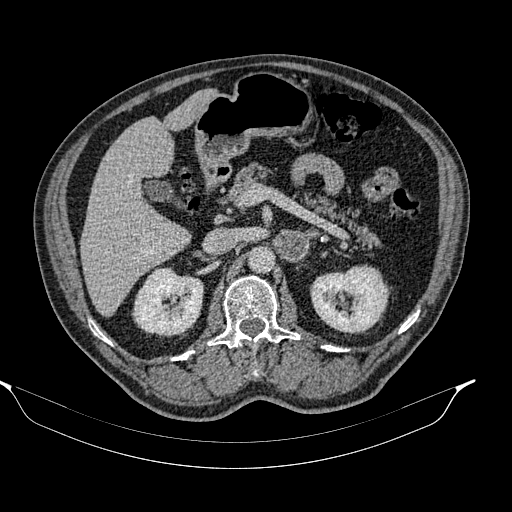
Picture 1: Axial slice of a contrast-enhanced CT (venous phase), soft-tissue window.
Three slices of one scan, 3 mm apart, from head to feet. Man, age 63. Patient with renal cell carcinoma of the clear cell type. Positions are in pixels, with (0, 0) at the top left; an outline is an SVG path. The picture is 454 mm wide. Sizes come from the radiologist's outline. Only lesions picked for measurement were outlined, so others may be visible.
The picture shows a retroperitoneal lymph node, 27 mm in short axis; outline M289 230L297 231L306 235L308 241V249L306 254L296 260H287L282 258L277 251L274 242L277 234L280 232Z.
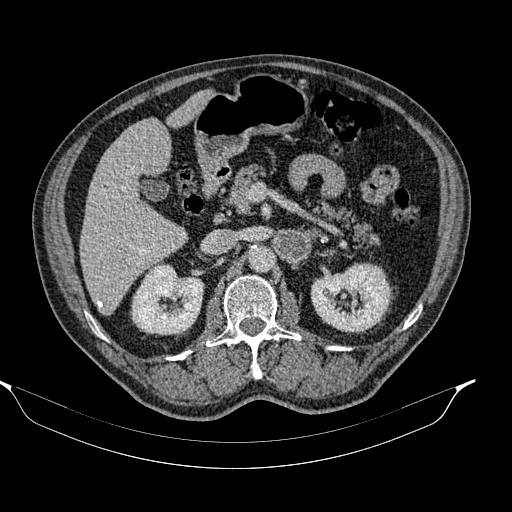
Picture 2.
The picture shows a retroperitoneal lymph node, 30 mm in short axis; outline M288 229L297 230L304 233L309 237L311 245V249L308 255L303 259L292 263L280 259L272 245V240L275 233L280 230Z.
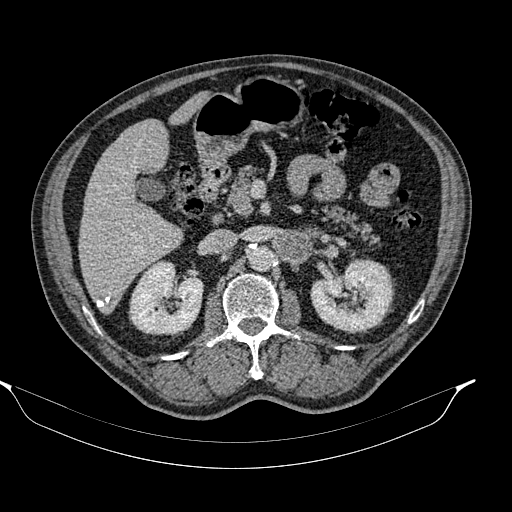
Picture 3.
A retroperitoneal lymph node is seen (37 × 29 mm); outline M285 230L302 232L311 240V252L305 260L299 262L286 261L275 252L272 242L274 236Z.